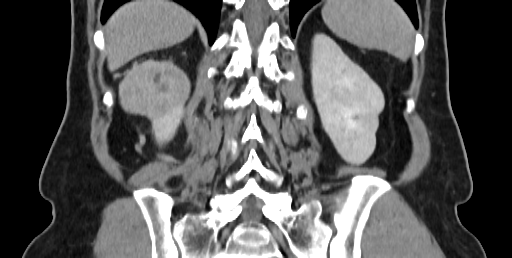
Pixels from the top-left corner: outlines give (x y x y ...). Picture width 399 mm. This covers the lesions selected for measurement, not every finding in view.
A right renal mass is seen (5.5 × 4.6 cm); outline (141 60 172 62 185 73 189 87 188 97 181 109 164 116 149 116 145 113 133 113 125 108 121 100 120 85 135 64).
Pathology of the right renal mass: clear cell RCC.
Coronal reformat of a contrast-enhanced CT (delayed phase), soft-tissue window.